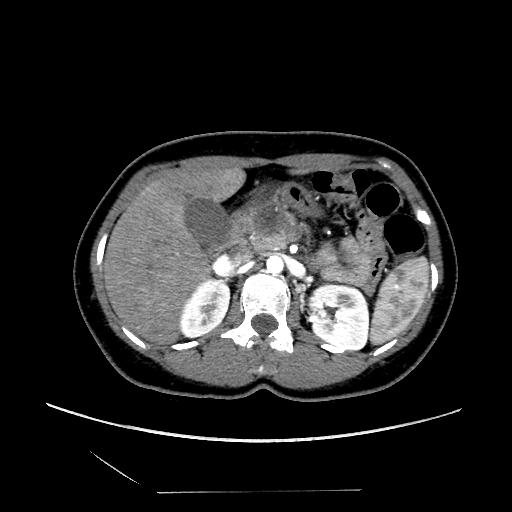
Axial slice of a contrast-enhanced CT (arterial phase), soft-tissue window (W 300, L 70).
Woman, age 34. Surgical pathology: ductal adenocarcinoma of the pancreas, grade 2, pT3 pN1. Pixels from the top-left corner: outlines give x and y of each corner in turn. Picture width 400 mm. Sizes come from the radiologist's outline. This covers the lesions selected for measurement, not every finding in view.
- Pancreatic head mass: 28 mm in long axis, averaging 40 HU; <outline>265 204 271 204 278 206 285 212 287 221 285 227 280 234 272 236 263 236 260 235 254 230 252 223 252 217 254 211 257 207</outline>